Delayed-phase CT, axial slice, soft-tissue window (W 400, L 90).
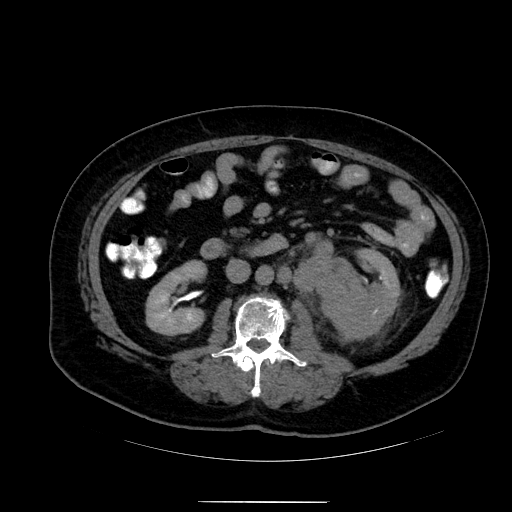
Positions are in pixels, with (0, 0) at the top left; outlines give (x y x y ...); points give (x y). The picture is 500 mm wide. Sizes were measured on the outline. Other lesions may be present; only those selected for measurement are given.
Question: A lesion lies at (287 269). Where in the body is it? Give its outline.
Answer: Para-aortic lymph node, 15 mm in short axis; outline (282 265 287 265 289 266 291 274 290 279 287 283 283 283 278 281 277 278 277 271 280 266).
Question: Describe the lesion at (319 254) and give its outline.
Answer: Venous tumor thrombus, 57 × 25 mm; outline (327 239 333 245 331 257 323 267 314 287 303 291 294 284 295 270 311 255 318 241).
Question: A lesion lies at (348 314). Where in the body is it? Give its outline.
Answer: Tumor in the left kidney, 85 × 73 mm; outline (338 257 345 258 355 267 363 285 379 282 396 291 397 296 393 312 378 331 362 340 345 343 338 340 336 330 323 313 317 292 325 266).
Tissue diagnosis of the tumor in the left kidney: renal cell carcinoma of the clear cell type.